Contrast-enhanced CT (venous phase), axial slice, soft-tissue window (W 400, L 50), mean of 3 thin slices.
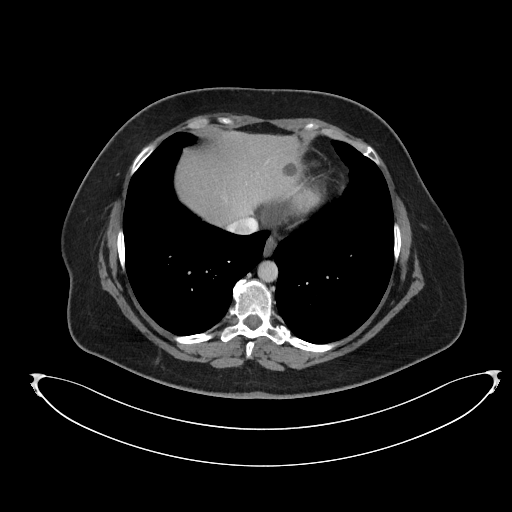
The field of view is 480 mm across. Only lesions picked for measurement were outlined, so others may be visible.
- Lesion in the liver: 15 × 14 mm